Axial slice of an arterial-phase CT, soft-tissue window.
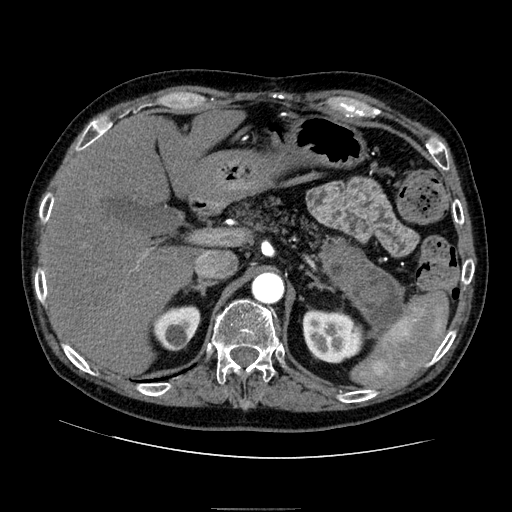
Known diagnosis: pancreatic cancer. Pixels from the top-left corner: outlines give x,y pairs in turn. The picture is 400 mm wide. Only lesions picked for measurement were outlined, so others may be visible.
A mass in the pancreas is seen (8.6 cm in long axis); outline (339,237,350,245,360,249,372,264,390,273,399,282,403,291,402,311,387,331,377,333,370,328,357,308,326,276,319,251,327,239).